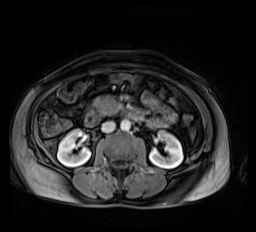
Picture 1: Post-contrast fat-suppressed T1-weighted MRI, axial slice.
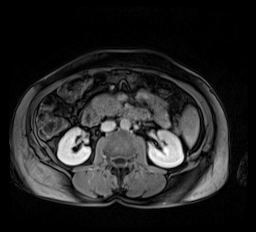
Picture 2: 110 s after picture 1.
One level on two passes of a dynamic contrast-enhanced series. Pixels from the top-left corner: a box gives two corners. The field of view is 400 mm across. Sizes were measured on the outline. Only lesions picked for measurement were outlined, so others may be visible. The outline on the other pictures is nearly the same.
A pancreatic mass is seen (4.7 × 3.5 cm); box x1=91 y1=95 x2=119 y2=115.